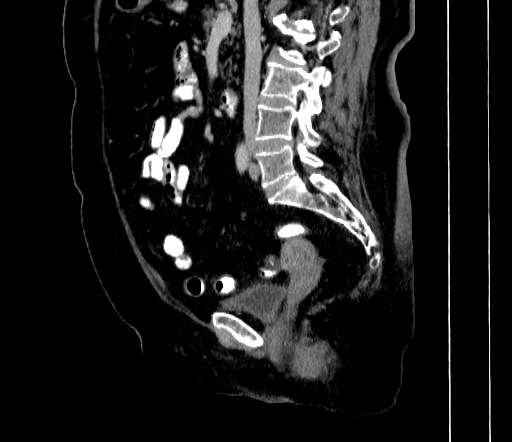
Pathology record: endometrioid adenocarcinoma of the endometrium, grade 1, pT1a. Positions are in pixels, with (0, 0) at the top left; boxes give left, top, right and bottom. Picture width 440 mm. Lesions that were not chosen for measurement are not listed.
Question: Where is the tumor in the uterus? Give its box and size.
Answer: <box>282 246 313 272</box>, 28 mm in long axis, about 65 HU.
Sagittal reformat of a venous-phase CT, soft-tissue window (W 300, L 70).